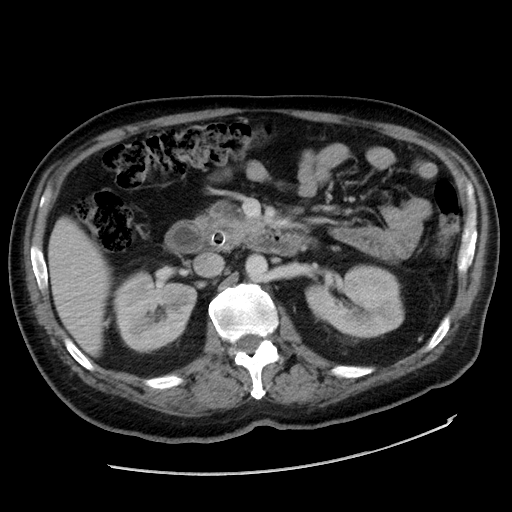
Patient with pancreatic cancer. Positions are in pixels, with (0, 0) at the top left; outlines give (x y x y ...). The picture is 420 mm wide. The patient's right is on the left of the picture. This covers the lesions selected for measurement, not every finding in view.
- Pancreatic lesion: 2.5 × 1.3 cm; outline (227 202 239 207 243 212 244 216 241 218 226 218 216 209 216 206 219 203)
Axial slice of a contrast-enhanced CT, soft-tissue window.